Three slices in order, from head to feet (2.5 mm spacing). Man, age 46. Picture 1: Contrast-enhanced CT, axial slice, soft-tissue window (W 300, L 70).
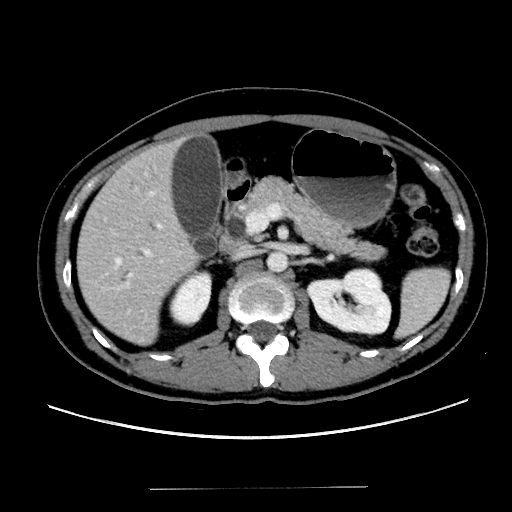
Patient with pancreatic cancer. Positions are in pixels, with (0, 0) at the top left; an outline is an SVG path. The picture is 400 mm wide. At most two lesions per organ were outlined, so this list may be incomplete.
FINDINGS: The picture shows a perihepatic lymph node, 23 × 15 mm, averaging 85 HU; outline M222 236H228L247 242L236 247L227 254L220 252L219 240Z.
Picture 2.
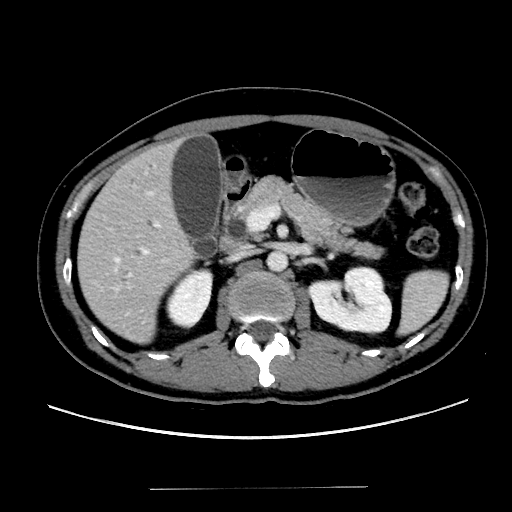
FINDINGS: Perihepatic lymph node: 22 × 13 mm, about 90 HU; outline M224 236L245 241L244 243L235 246L228 252H221L219 247V239Z.
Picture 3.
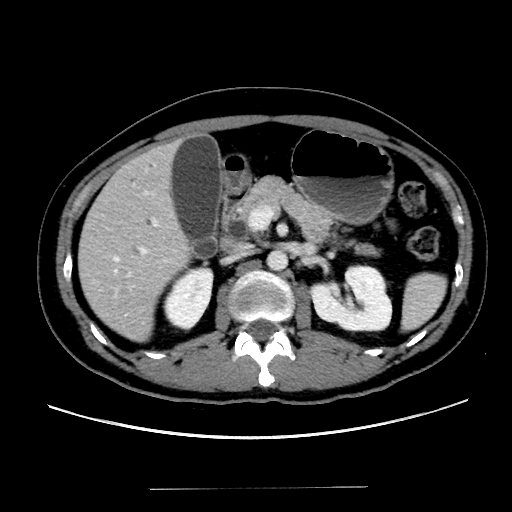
FINDINGS: A perihepatic lymph node is seen (20 × 12 mm, mean 85 HU); outline M222 238L245 242L242 246L231 252L223 251L220 247V240Z.